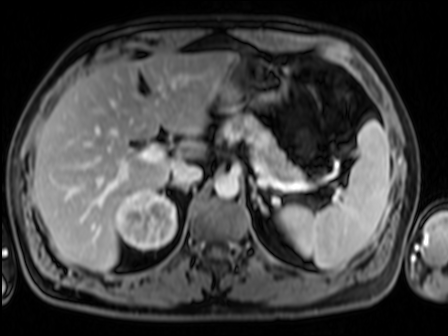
TECHNIQUE: Axial slice of a post-contrast fat-suppressed T1-weighted MRI.
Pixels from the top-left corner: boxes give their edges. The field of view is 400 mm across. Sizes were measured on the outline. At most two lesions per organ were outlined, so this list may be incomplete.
FINDINGS: The picture shows a tumor in the right kidney, 5.7 cm in long axis; box (left=115, top=190, right=176, bottom=249).
IMPRESSION: The tumor in the right kidney proved to be clear cell renal cell carcinoma.